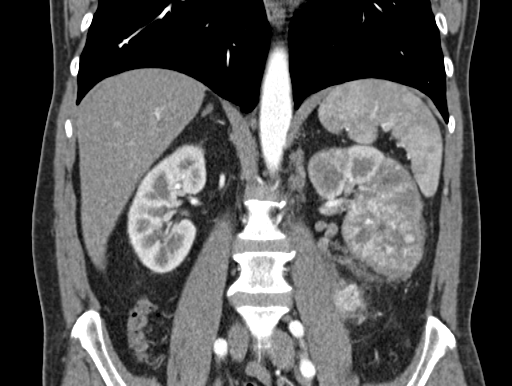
Arterial-phase CT, coronal reformat, soft-tissue window (W 400, L 40).
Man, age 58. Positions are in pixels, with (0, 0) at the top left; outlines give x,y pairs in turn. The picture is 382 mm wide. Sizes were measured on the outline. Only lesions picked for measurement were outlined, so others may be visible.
The picture shows a retroperitoneal lymph node, 14 mm in short axis, about 40 HU; outline (296,161,301,161,306,176,306,180,301,188,293,188,288,179). The picture shows the region outlined for the tumor in the left kidney, 124 mm in long axis, about 80 HU; outline (382,157,391,157,399,162,414,180,424,205,421,215,425,243,423,256,406,278,367,287,371,291,364,295,376,299,373,304,378,306,371,311,370,317,347,317,347,311,338,309,333,288,338,285,352,285,348,283,353,282,352,280,379,275,375,269,367,267,357,257,350,254,353,249,345,240,341,227,353,204,356,203,352,198,356,190,377,169).
Pathology of the tumor in the left kidney: renal cell carcinoma of the clear cell type.